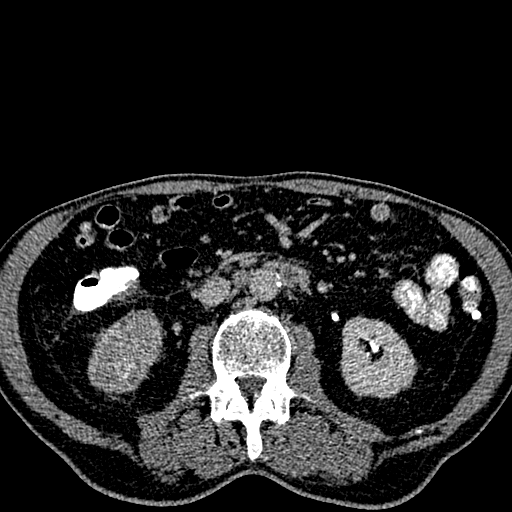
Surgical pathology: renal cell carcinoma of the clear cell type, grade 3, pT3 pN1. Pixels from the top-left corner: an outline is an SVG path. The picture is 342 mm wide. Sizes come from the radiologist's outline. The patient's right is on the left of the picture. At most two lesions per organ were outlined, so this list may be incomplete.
- Outlined region in the right kidney: 65 × 40 mm, mean 80 HU; outline M148 309L153 311L161 324L163 345L158 357L141 383L122 393L104 392L92 387L87 376V364L93 348L101 337L117 320L134 311Z
Axial slice of a contrast-enhanced CT (delayed phase), soft-tissue window (W 300, L 70).